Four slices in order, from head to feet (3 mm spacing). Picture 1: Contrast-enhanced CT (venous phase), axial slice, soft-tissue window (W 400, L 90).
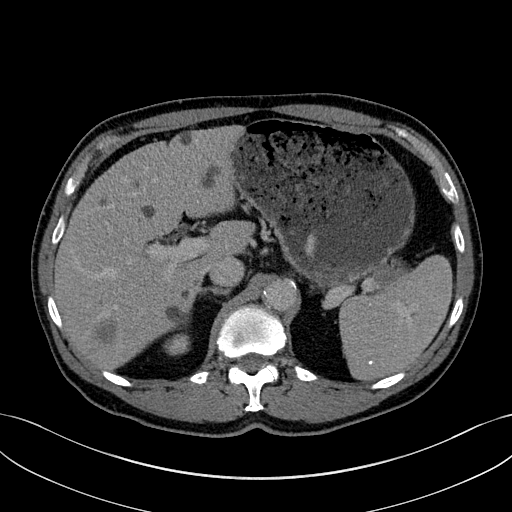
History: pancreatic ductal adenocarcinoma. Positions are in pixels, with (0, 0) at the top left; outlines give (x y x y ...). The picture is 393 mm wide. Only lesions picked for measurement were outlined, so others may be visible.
Edge of the tumor in the tail of the pancreas: 28 × 19 mm; outline (395 257 405 265 407 273 395 278 388 289 381 290 377 286 374 270 379 265 389 263).
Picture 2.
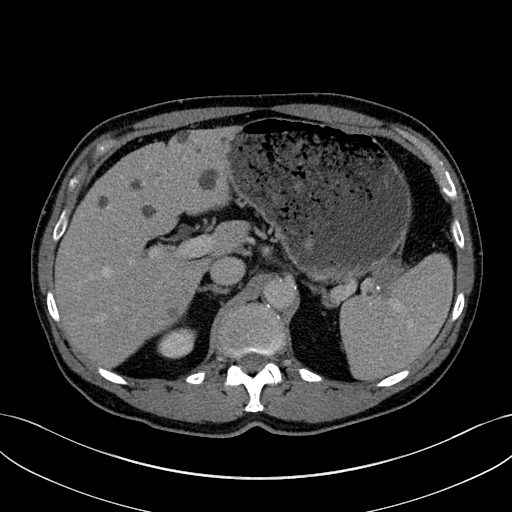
The picture shows the outer part of the tumor in the tail of the pancreas, 34 × 20 mm; outline (394 258 400 258 402 265 406 269 406 272 400 275 387 295 381 296 377 295 373 274 375 266 387 266).
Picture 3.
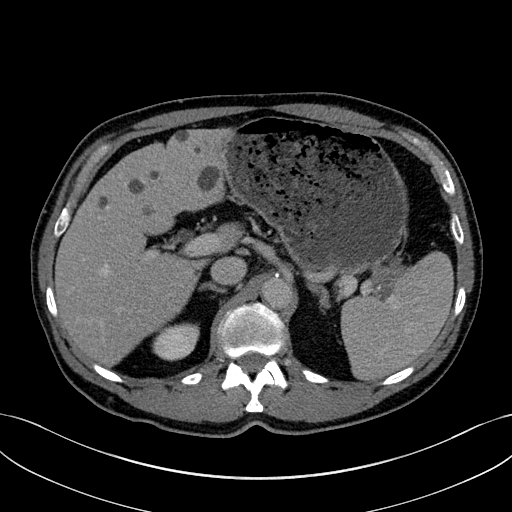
The picture shows the outer part of the tumor in the tail of the pancreas, 37 × 22 mm; outline (393 257 398 257 400 259 401 265 406 270 405 273 396 280 390 295 385 301 380 301 374 297 372 269 374 267 387 266).
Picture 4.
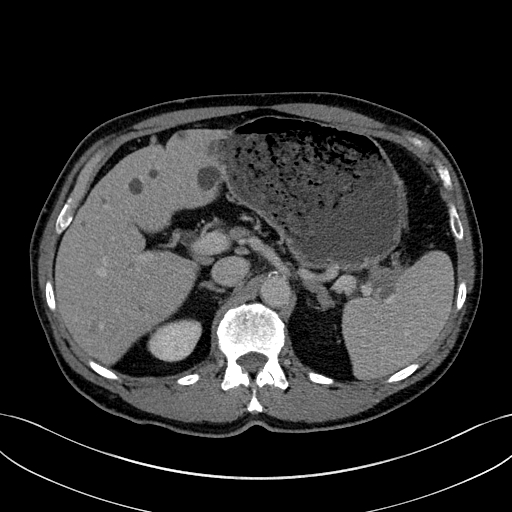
A tumor in the tail of the pancreas is seen (36 × 24 mm); outline (397 257 400 263 406 265 407 269 398 278 395 293 386 298 378 299 373 294 368 281 369 272 374 267 391 268 392 260).